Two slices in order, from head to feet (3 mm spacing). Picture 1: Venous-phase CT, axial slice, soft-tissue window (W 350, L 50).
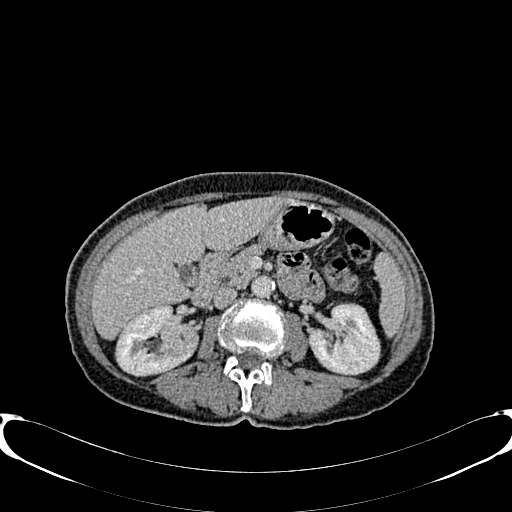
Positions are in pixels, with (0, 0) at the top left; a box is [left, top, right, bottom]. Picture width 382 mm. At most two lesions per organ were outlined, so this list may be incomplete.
[{"finding": "right renal mass", "details": "29 mm in long axis, about 100 HU", "box": "[161, 323, 197, 355]"}]
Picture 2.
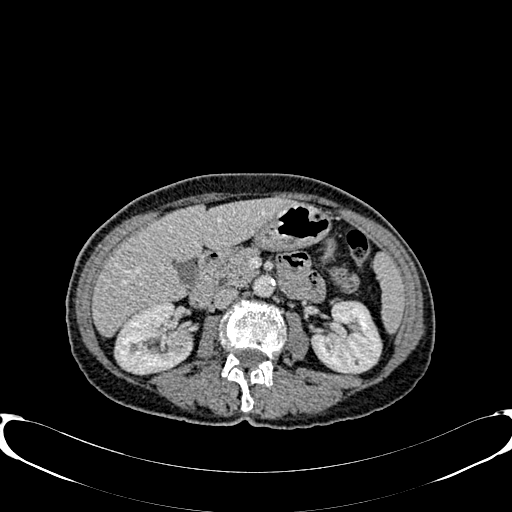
[{"finding": "outer part of the right renal mass", "details": "21 × 16 mm", "box": "[165, 330, 192, 351]"}]
Pathology of the right renal mass: renal cell carcinoma of the clear cell type.